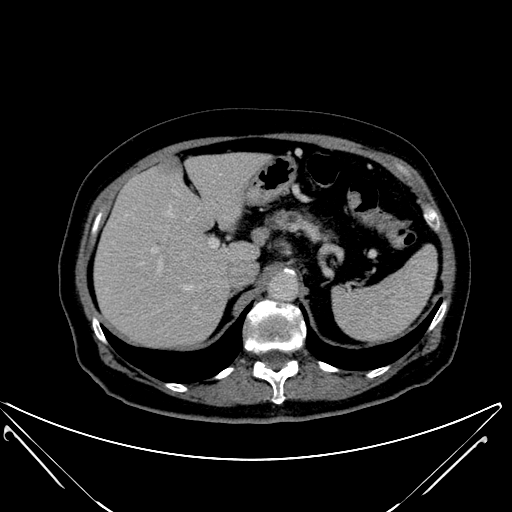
Picture 1: Contrast-enhanced CT, axial slice, soft-tissue window (W 300, L 70), mean of 3 thin slices.
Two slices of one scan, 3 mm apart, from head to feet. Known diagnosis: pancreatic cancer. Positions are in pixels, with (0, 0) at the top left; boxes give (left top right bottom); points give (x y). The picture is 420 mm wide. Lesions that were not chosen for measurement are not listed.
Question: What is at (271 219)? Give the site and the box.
Answer: Region outlined for the tumor in the pancreas; box (265 216 275 224).
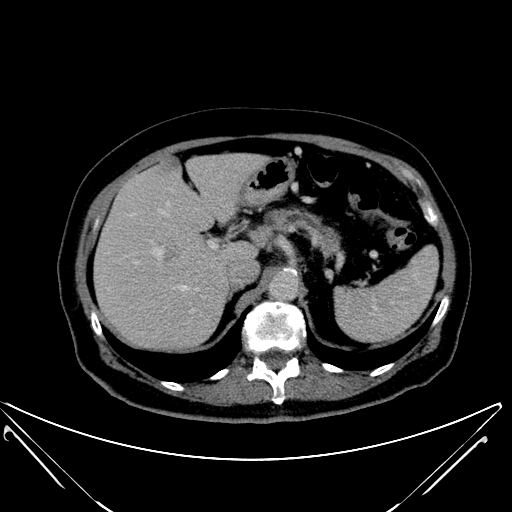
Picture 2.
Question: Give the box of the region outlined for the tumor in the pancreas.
Answer: Box (264 211 276 224).